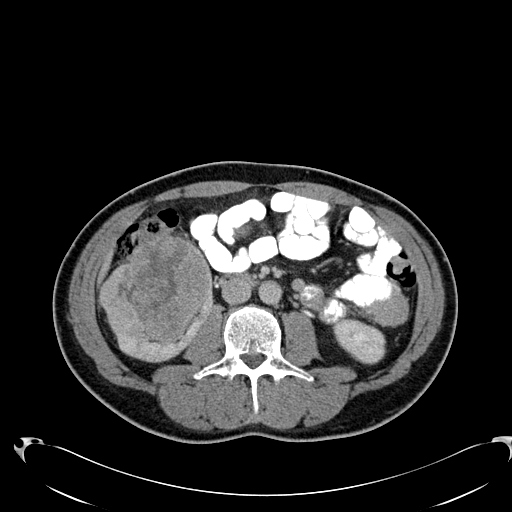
Picture 1: Axial slice of a delayed-phase CT, soft-tissue window (W 350, L 50), mean of 3 thin slices.
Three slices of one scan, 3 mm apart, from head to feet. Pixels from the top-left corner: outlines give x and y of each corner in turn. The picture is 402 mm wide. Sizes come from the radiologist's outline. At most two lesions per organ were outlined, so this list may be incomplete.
Outlined region in the right kidney: <outline>119 309 127 312 133 322 132 329 124 333 113 331 108 320 109 314 112 311</outline>. The picture shows a tumor in the right kidney, 83 mm in long axis, averaging 60 HU; <outline>159 236 178 237 193 244 202 255 209 274 210 283 206 301 182 334 169 341 159 340 145 332 130 314 116 302 134 253 145 242</outline>.
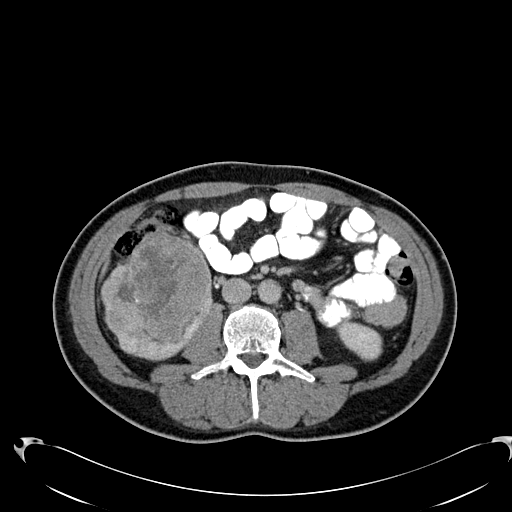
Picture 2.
Outlined region in the right kidney: <outline>115 304 123 304 130 307 138 316 139 323 138 328 133 332 127 334 116 333 108 327 106 322 107 308</outline>. Tumor in the right kidney: 83 × 74 mm, averaging 55 HU; <outline>160 235 174 236 191 244 204 258 209 275 209 292 205 304 186 322 179 336 170 340 162 340 147 332 137 312 131 306 118 301 116 296 116 290 128 271 135 250 145 241</outline>.
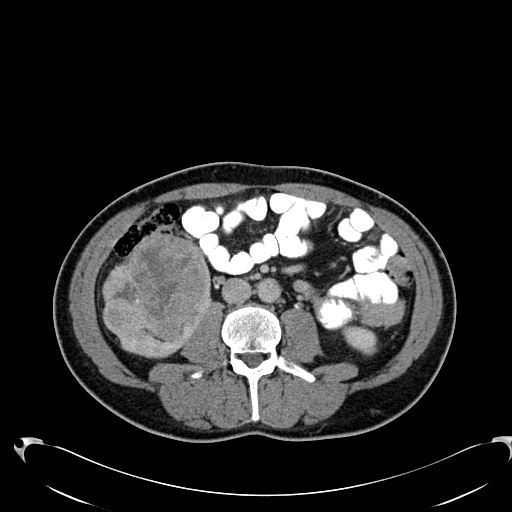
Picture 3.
The picture shows the outlined region in the right kidney, <outline>112 299 118 299 133 305 143 319 142 327 138 332 128 335 120 335 110 331 103 319 103 313 106 303</outline>. The picture shows a tumor in the right kidney, 82 mm in long axis, averaging 60 HU; <outline>161 235 182 239 194 246 204 264 207 279 206 295 202 305 185 320 176 336 167 339 150 332 146 327 141 311 122 299 119 292 136 248 145 241</outline>.
The tumor in the right kidney proved to be clear cell renal cell carcinoma.